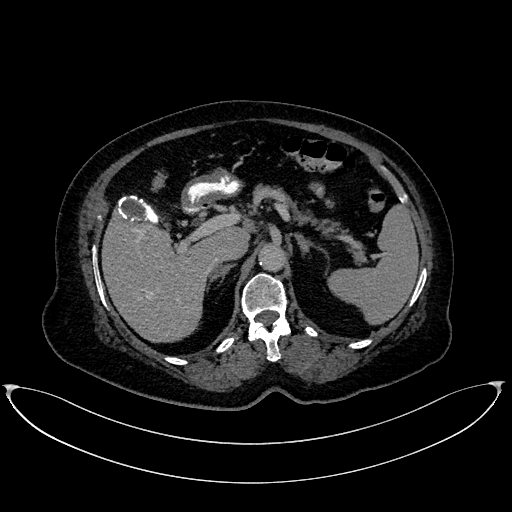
Picture 1: Axial slice of a contrast-enhanced CT (venous phase), soft-tissue window (W 400, L 90).
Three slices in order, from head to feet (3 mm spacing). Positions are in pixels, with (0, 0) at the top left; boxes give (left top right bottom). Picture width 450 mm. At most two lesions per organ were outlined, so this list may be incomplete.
[{"finding": "right adrenal lesion", "details": "15 × 7 mm, averaging 35 HU", "box": "(208 267 221 277)"}]
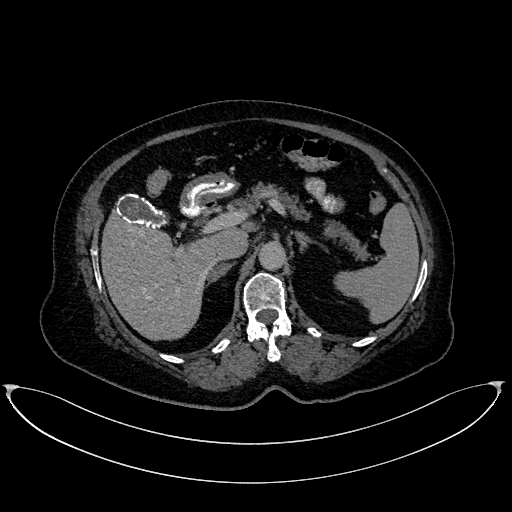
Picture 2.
[{"finding": "right adrenal lesion", "details": "20 × 10 mm, about 40 HU", "box": "(207 263 223 280)"}]
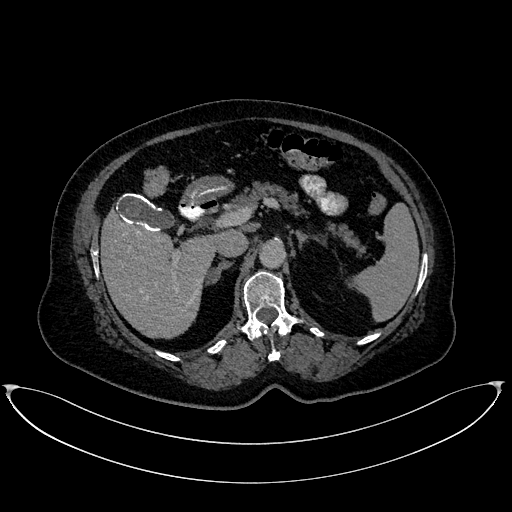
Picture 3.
[{"finding": "right adrenal lesion", "details": "19 × 13 mm, about 30 HU", "box": "(205 267 220 284)"}]